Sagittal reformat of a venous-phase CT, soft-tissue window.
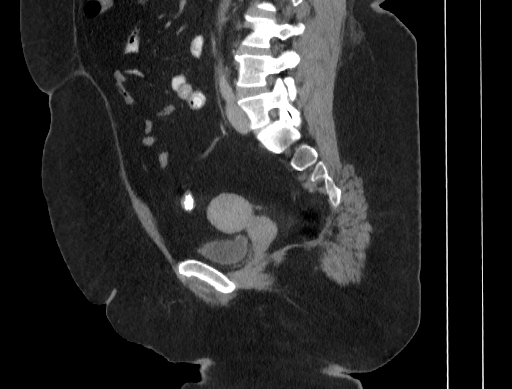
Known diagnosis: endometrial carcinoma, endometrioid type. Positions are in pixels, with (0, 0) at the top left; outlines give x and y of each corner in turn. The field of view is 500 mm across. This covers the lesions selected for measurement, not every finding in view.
The picture shows the uterus (wall and tumor together), 73 × 40 mm; <outline>225 192 236 194 255 206 250 209 254 216 266 218 275 223 276 234 265 251 254 251 246 231 225 233 212 225 207 216 209 202</outline>.